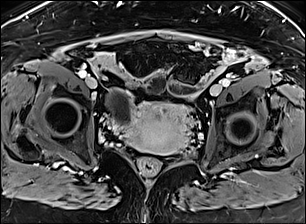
Picture 1: Axial slice of a post-contrast fat-suppressed T1-weighted MRI.
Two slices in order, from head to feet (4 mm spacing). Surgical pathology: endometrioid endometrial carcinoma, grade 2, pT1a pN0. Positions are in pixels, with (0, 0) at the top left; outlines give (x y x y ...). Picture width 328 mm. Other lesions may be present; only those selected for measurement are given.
FINDINGS:
1. The picture shows the edge of the right ovarian lesion, 48 × 32 mm; outline (112 87 128 91 133 97 133 118 130 127 124 130 114 126 109 110 104 104 105 94).
2. Endometrial mass: 47 mm in long axis; outline (156 104 163 106 167 109 169 114 171 126 171 136 168 144 158 147 150 146 144 143 141 139 143 123 149 110).
3. The picture shows the outer part of the left ovarian lesion, 25 × 17 mm; outline (157 75 164 77 166 85 161 93 157 94 147 93 146 86).
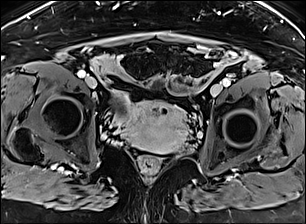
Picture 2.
FINDINGS:
1. Outer part of the right ovarian lesion: 34 × 20 mm; outline (115 90 122 91 126 93 128 96 129 100 128 116 125 120 120 121 116 120 115 112 110 101 111 92).
2. An endometrial mass is seen (40 × 29 mm); outline (157 103 163 104 169 111 168 128 164 136 152 139 147 137 143 130 143 119 152 105).
3. The picture shows the outer part of the left ovarian lesion, 15 × 12 mm; outline (155 79 159 79 163 80 163 86 160 89 153 89 151 87).